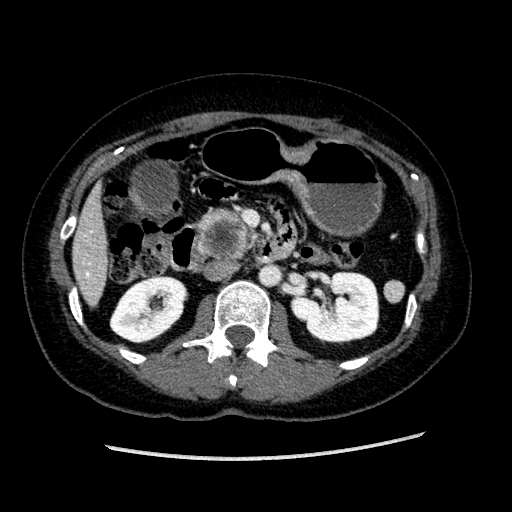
Contrast-enhanced CT (venous phase), axial slice, soft-tissue window (W 400, L 90).
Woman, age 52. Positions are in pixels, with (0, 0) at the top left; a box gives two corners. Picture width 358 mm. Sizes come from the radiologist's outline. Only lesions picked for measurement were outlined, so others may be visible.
Measured lesion:
- Pancreatic head mass: 27 × 26 mm; box x1=204 y1=220 x2=238 y2=257
Tissue diagnosis of the pancreatic head mass: ductal adenocarcinoma of the pancreas.